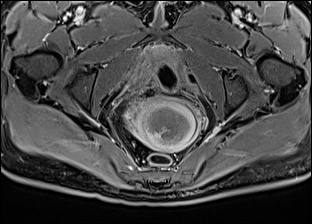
Picture 1: Oblique axial slice of a post-contrast fat-suppressed T1-weighted MRI.
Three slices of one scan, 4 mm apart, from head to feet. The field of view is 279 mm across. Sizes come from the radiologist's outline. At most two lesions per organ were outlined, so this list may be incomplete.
Tumor-bearing uterus: 53 × 45 mm.
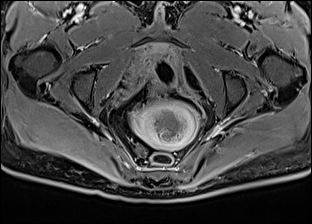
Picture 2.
The uterus is seen (49 mm in long axis).
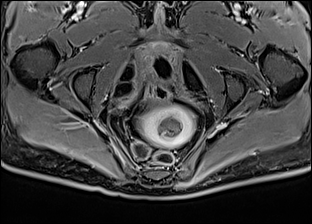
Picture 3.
The outer part of the uterus is seen (44 × 36 mm).
The tumor in the uterus proved to be endometrioid adenocarcinoma of the endometrium.